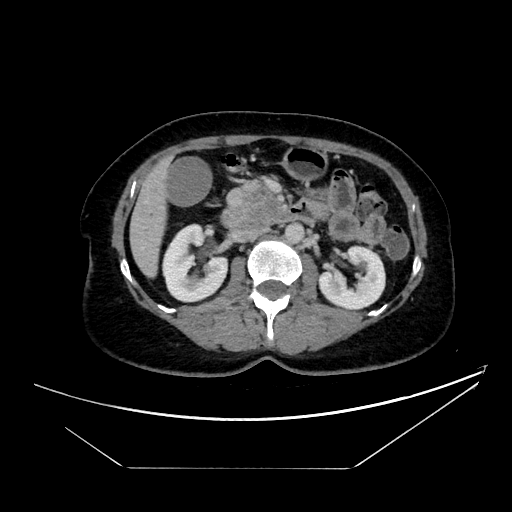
Contrast-enhanced CT (venous phase), axial slice, soft-tissue window (W 360, L 60).
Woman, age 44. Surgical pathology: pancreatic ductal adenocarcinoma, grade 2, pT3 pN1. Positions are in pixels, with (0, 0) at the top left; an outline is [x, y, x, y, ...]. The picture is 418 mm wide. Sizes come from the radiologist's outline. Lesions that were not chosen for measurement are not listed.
- Pancreatic head mass: 33 × 25 mm, mean 90 HU; outline [252, 181, 256, 181, 260, 184, 261, 191, 265, 195, 265, 199, 263, 206, 257, 210, 252, 211, 241, 209, 227, 202, 226, 198, 226, 195, 233, 189, 241, 186]